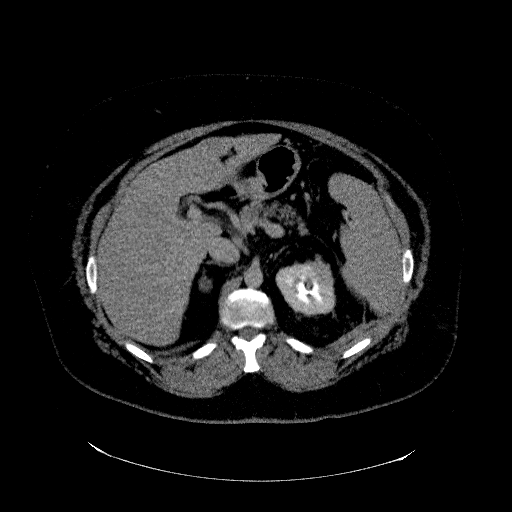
Picture 1: Contrast-enhanced CT, axial slice, soft-tissue window (W 300, L 70).
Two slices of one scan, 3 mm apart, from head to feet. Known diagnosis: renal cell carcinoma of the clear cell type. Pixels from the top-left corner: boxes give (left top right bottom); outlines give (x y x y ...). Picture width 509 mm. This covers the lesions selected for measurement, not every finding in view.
FINDINGS:
1. Lesion in the right adrenal gland: 17 × 14 mm; outline (203 276 210 278 212 283 211 289 207 292 202 292 198 285 199 278).
2. The picture shows a mass in the left kidney, 23 × 18 mm; outline (321 265 328 269 330 279 327 284 321 285 314 281 311 273 313 266).
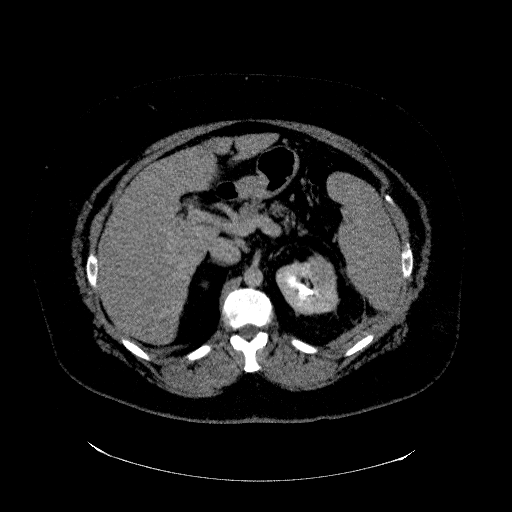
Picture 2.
FINDINGS:
1. Edge of the lesion in the right adrenal gland: 9 × 8 mm; box (200 280 208 288).
2. Mass in the left kidney: 26 × 23 mm; outline (321 263 330 267 332 272 332 280 328 285 318 286 311 282 309 274 312 266 315 264).